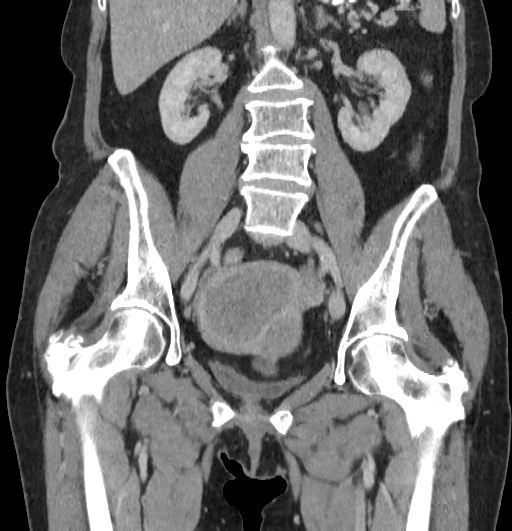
Coronal reformat of a contrast-enhanced CT (venous phase), soft-tissue window.
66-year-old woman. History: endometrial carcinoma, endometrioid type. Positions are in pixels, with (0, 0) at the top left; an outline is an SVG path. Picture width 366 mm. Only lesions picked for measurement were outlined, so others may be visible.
[{"finding": "tumor-bearing uterus", "details": "85 × 73 mm", "outline": "M255 260H274L296 269L310 290L308 305L301 318L300 339L294 351L279 358L224 352L208 345L202 337L199 326V291L213 275L222 269Z"}]